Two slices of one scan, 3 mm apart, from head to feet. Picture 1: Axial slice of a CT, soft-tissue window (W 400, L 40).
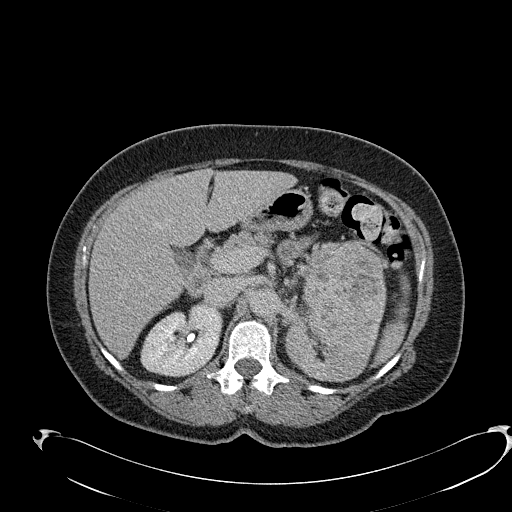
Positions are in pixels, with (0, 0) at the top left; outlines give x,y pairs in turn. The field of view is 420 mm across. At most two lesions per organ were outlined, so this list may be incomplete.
- Left renal mass: 10.0 × 6.8 cm, averaging 80 HU; outline (352,242,370,249,381,261,385,290,383,313,373,347,366,354,354,355,333,348,322,342,312,329,305,289,312,247,316,243)
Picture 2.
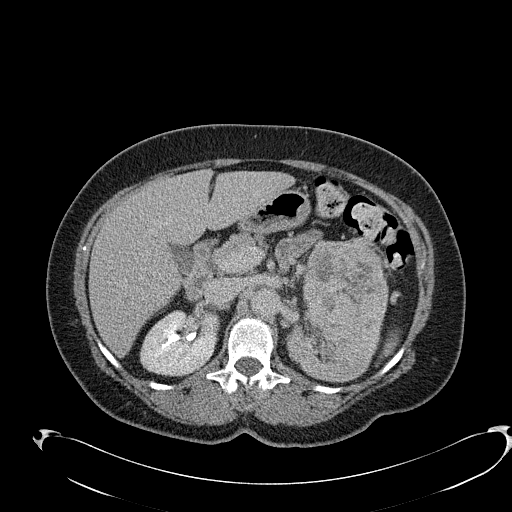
- Left renal mass: 10.5 × 7.1 cm, mean 80 HU; outline (360,239,367,240,380,258,386,281,386,304,378,342,372,354,366,359,342,359,332,354,317,328,306,317,306,268,317,242)
Tissue diagnosis of the left renal mass: clear cell RCC.